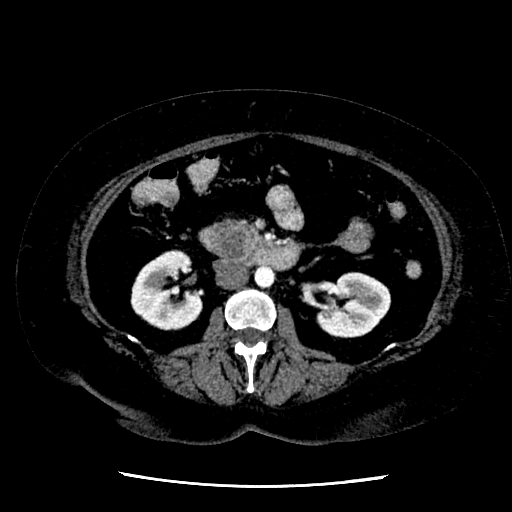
Picture 1: Arterial-phase CT, axial slice, soft-tissue window.
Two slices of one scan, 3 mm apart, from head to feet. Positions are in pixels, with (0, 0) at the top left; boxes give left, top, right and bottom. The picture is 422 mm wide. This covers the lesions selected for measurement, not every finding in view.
FINDINGS: A tumor in the head of the pancreas is seen (3.8 × 2.9 cm); <box>209 223 253 257</box>.
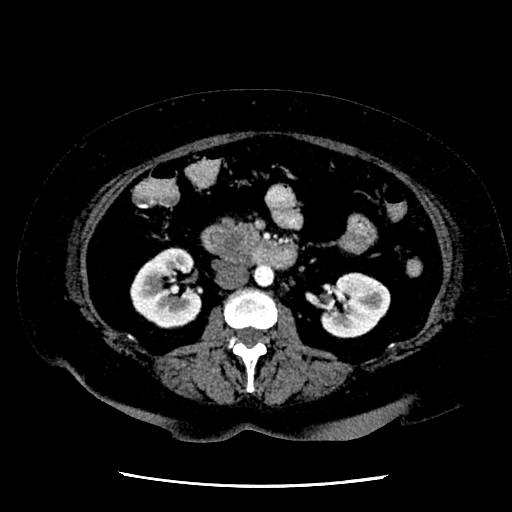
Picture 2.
FINDINGS: The picture shows a tumor in the head of the pancreas, 3.6 × 2.8 cm; <box>209 225 250 258</box>.
IMPRESSION: The tumor in the head of the pancreas proved to be ductal adenocarcinoma of the pancreas.